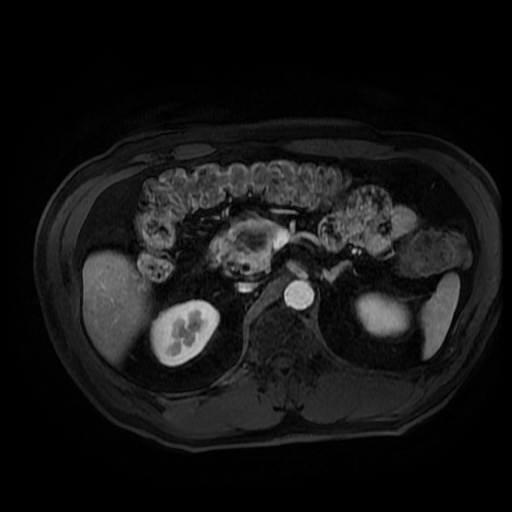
Picture 1: Post-contrast fat-suppressed T1-weighted MRI, axial slice.
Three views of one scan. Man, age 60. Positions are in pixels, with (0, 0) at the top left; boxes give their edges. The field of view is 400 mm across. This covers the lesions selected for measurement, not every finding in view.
FINDINGS: The picture shows a tumor in the head of the pancreas, 3.5 × 3.0 cm; box (left=230, top=218, right=273, bottom=255).
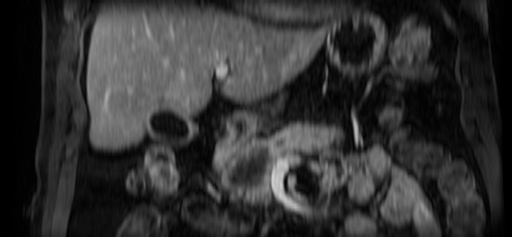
Picture 2: Post-contrast fat-suppressed T1-weighted MRI, coronal reformat.
FINDINGS: Tumor in the head of the pancreas: 4.6 × 3.2 cm; box (left=225, top=147, right=275, bottom=191).
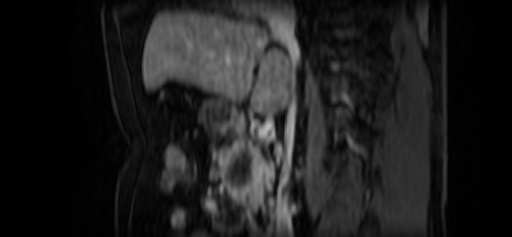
Picture 3: Post-contrast fat-suppressed T1-weighted MRI, sagittal reformat.
FINDINGS: Tumor in the head of the pancreas: 3.8 cm in long axis; box (left=219, top=147, right=257, bottom=191).
In three dimensions the tumor in the head of the pancreas is 3.6 × 3.0 × 3.5 cm (long axis, short axis, height), with a volume near 22 mL.
IMPRESSION: Pathology of the tumor in the head of the pancreas: ductal adenocarcinoma of the pancreas.